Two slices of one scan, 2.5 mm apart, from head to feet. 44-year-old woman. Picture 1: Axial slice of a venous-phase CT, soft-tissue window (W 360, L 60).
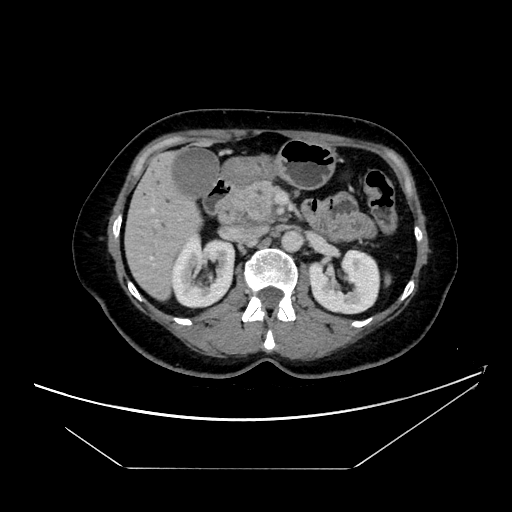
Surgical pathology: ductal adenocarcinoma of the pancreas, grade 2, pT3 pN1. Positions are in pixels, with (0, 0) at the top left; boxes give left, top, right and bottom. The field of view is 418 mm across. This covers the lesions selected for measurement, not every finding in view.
FINDINGS: Mass in the head of the pancreas: 36 mm in long axis, averaging 100 HU; <box>232 182 273 221</box>.
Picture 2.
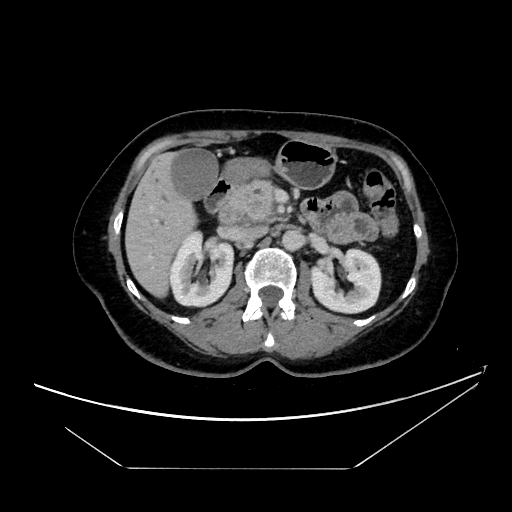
FINDINGS: Mass in the head of the pancreas: 38 × 33 mm, about 100 HU; <box>229 180 273 220</box>.